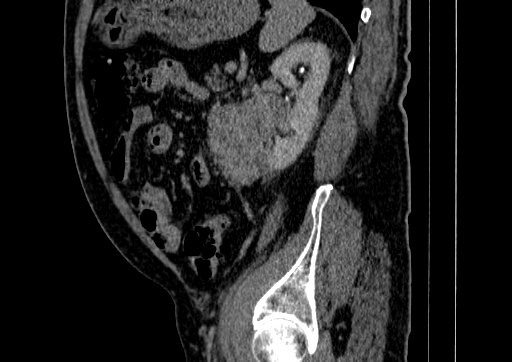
Contrast-enhanced CT, sagittal reformat, soft-tissue window (W 400, L 90).
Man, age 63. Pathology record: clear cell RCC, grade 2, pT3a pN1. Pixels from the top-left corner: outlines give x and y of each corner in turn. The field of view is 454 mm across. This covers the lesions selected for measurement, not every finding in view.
- Left renal mass: 91 × 68 mm, about 50 HU; <outline>256 98 281 98 285 104 290 105 289 111 283 114 286 115 283 118 286 124 278 127 274 132 276 134 275 143 270 147 271 156 268 166 273 171 240 187 232 187 231 183 221 175 221 167 216 165 210 147 206 144 207 119 224 107 226 103</outline>